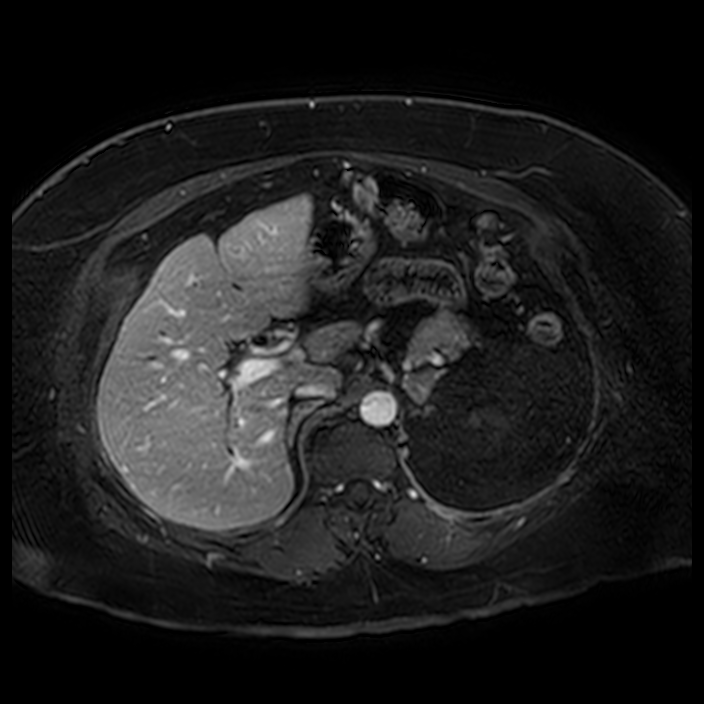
Post-contrast fat-suppressed T1-weighted MRI, axial slice.
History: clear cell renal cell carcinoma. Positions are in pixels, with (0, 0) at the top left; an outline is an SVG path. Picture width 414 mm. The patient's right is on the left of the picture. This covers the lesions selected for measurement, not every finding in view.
Selected for measurement: Left adrenal lesion: 20 × 16 mm; outline M418 370L427 371L432 375L433 379V388L428 398L421 402H417L409 397L406 386L407 379L410 374Z.